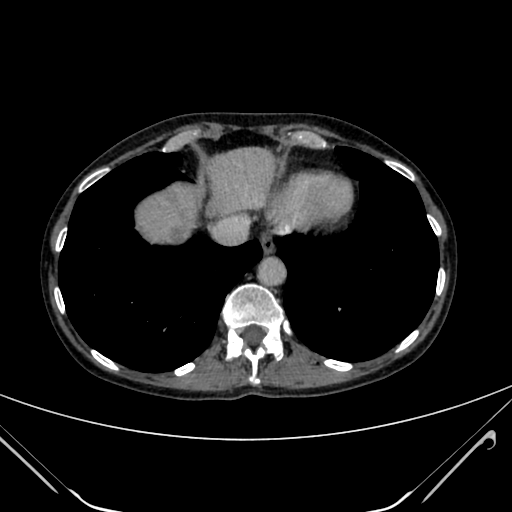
Picture 1: Contrast-enhanced CT, axial slice, soft-tissue window (W 400, L 90).
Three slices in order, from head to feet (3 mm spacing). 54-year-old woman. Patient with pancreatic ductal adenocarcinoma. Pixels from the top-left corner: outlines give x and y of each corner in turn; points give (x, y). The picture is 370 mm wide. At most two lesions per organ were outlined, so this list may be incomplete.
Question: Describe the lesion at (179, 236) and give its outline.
Answer: Edge of the hepatic mass, 14 × 13 mm; <outline>173 224 180 224 185 226 186 229 184 239 179 242 171 241 168 235 171 225</outline>.
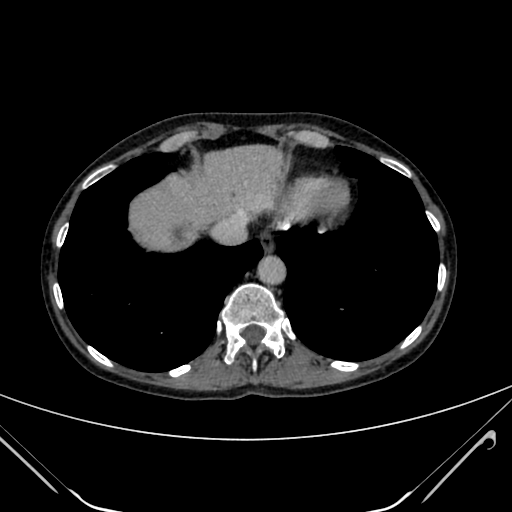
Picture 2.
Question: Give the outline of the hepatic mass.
Answer: <outline>184 220 192 224 193 230 188 243 183 247 177 248 172 246 168 241 167 232 171 223 175 221</outline>, 22 × 18 mm, mean 70 HU.
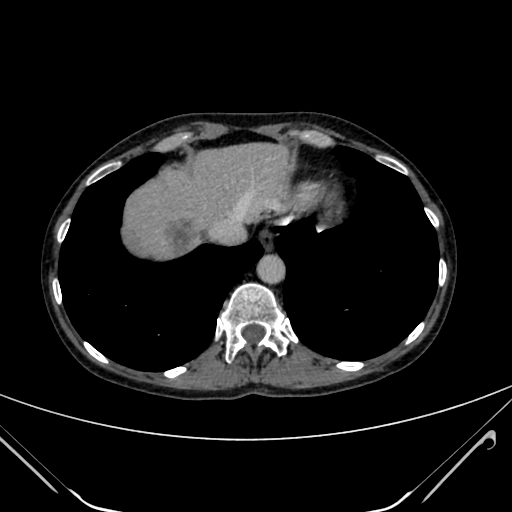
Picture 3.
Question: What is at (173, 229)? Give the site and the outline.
Answer: Hepatic mass, 28 mm in long axis, mean 60 HU; <outline>185 217 194 221 196 226 196 234 191 249 187 252 180 254 173 252 169 248 165 238 165 231 170 220</outline>.